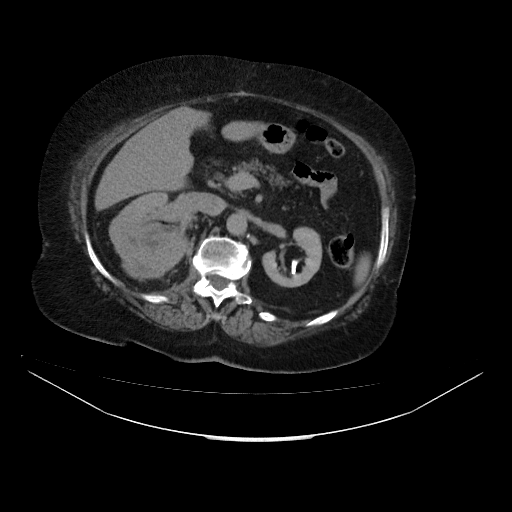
TECHNIQUE: Axial slice of a CT, soft-tissue window.
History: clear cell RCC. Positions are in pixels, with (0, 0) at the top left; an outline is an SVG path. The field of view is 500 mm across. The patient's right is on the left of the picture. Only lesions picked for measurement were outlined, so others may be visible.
FINDINGS:
1. Region outlined for the tumor in the right kidney: 80 mm in long axis; outline M137 201L151 203L155 221L175 228L185 244L182 259L176 266L162 274L142 279L130 276L123 270L121 261L109 239L110 221L124 207Z.
2. Tumor thrombus in the inferior vena cava: 56 × 22 mm; outline M186 192H206L214 195L218 199L217 208L212 212L196 209L190 214L174 220H170L164 215L167 204Z.